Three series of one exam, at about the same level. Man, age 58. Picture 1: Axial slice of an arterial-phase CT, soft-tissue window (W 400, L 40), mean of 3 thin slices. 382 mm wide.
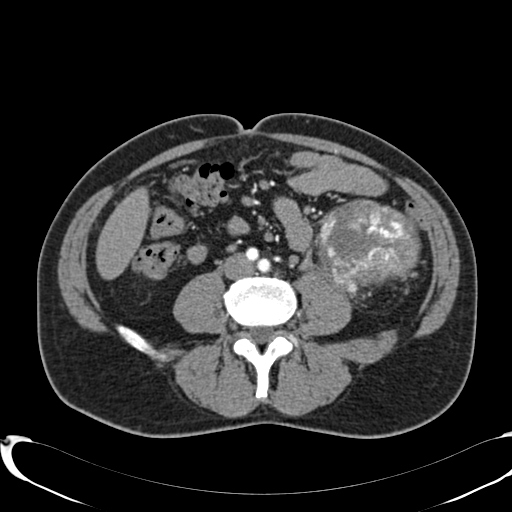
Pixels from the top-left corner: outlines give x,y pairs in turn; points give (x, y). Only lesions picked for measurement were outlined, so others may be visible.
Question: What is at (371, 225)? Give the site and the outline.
Answer: Region outlined for the tumor in the left kidney, 78 mm in long axis, averaging 70 HU; outline (363,200,407,216,414,225,420,242,417,260,409,272,391,282,359,289,339,287,328,278,318,257,317,238,321,225,333,209,349,202).
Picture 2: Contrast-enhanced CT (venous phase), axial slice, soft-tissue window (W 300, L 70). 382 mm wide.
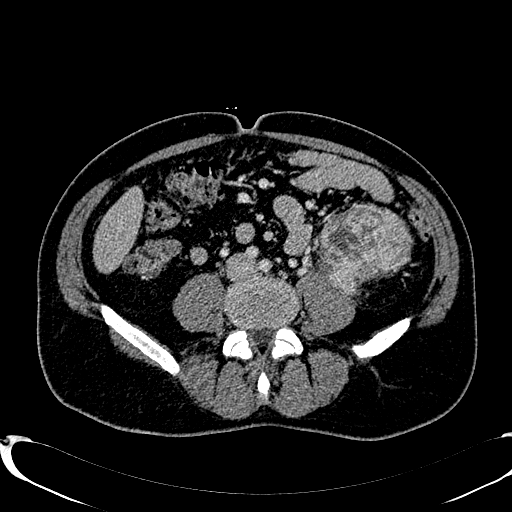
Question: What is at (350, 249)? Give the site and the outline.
Answer: Region outlined for the tumor in the left kidney, 72 mm in long axis, mean 80 HU; outline (367,203,388,210,400,217,408,230,410,253,407,262,393,272,365,281,353,293,346,293,334,287,325,277,320,263,320,243,323,226,328,221,357,204).
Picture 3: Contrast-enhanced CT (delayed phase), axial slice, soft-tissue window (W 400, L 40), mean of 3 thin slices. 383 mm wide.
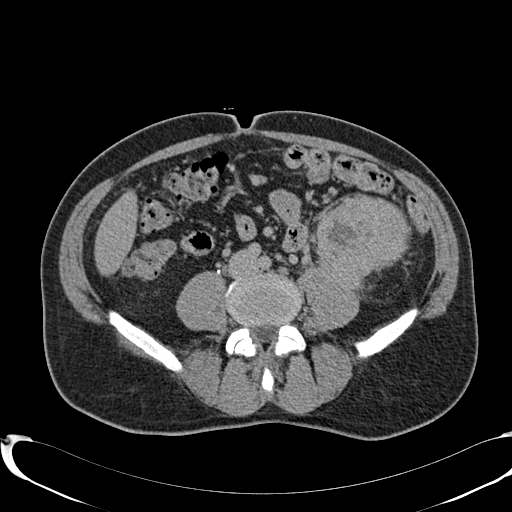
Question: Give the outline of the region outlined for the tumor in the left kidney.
Answer: Outline (348,196,377,196,398,207,407,216,411,236,407,250,399,259,369,272,341,271,323,260,317,246,318,223,329,205), 72 × 59 mm, mean 65 HU.
Mean attenuation of the region outlined for the tumor in the left kidney: 70 HU on picture 1 (arterial phase), 80 HU on picture 2 (venous phase) and 65 HU on picture 3 (delayed phase).
Tissue diagnosis of the tumor in the left kidney: renal cell carcinoma of the clear cell type.